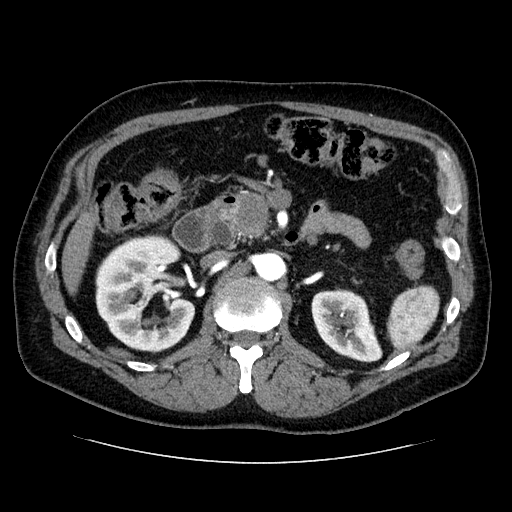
Picture 1: Arterial-phase CT, axial slice, soft-tissue window (W 350, L 50).
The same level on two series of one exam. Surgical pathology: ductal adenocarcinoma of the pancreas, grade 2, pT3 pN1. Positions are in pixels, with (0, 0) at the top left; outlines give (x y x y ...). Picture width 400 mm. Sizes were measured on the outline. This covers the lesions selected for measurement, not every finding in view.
[{"finding": "pancreatic head mass", "details": "3.0 × 2.6 cm, about 50 HU", "outline": "(247 193 254 193 260 196 264 200 265 203 265 217 266 220 263 226 258 228 249 227 243 225 237 220 235 212 236 202 238 197 243 194)"}]
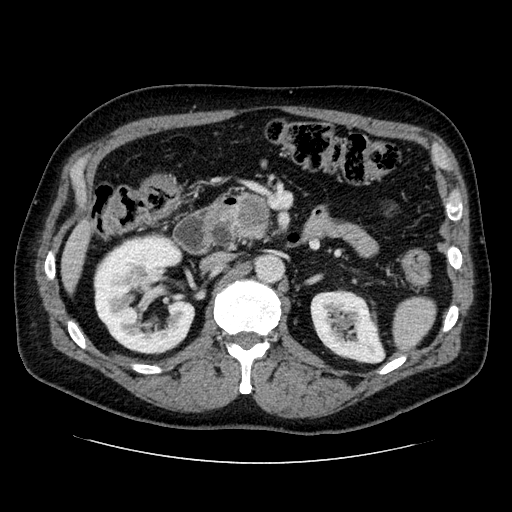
Picture 2: Axial slice of a venous-phase CT, soft-tissue window (W 350, L 50).
[{"finding": "pancreatic head mass", "details": "3.0 cm in long axis, about 60 HU", "outline": "(249 195 259 196 266 202 269 210 266 225 257 230 244 231 240 229 237 220 239 202)"}]
Mean attenuation of the pancreatic head mass: 50 HU on picture 1 (arterial phase) and 60 HU on picture 2 (venous phase).